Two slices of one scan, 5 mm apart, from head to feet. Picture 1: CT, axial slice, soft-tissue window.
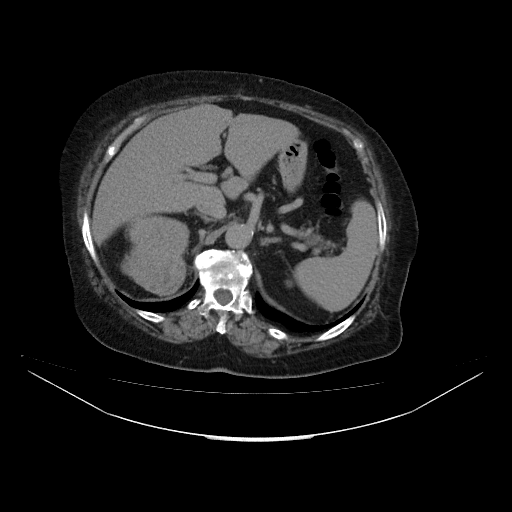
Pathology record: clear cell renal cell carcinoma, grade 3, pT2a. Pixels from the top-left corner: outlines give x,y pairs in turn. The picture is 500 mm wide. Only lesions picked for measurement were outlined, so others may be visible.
- Region outlined for the tumor in the right kidney: 8.2 cm in long axis; outline (144,215,173,219,184,224,187,228,187,240,182,261,185,275,172,293,164,294,149,290,135,283,121,268,122,260,132,250,128,238,128,227,133,220)
- Edge of the tumor thrombus in the inferior vena cava: 1.9 cm in long axis; outline (203,202,211,202,217,207,217,212,214,214,206,213,199,210,199,205)
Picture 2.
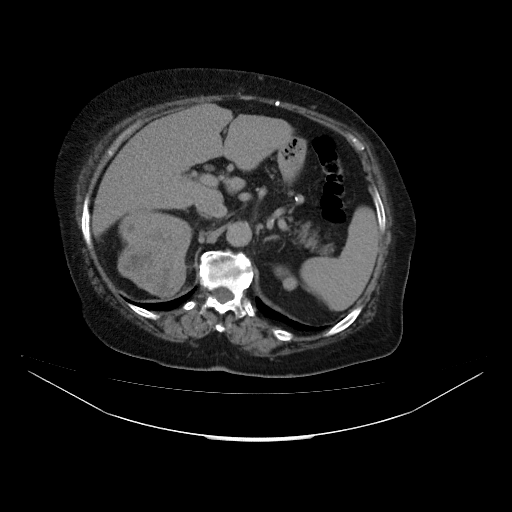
- Region outlined for the tumor in the right kidney: 9.2 × 8.1 cm; outline (133,211,163,212,186,222,191,228,192,237,184,256,185,279,182,287,172,296,166,297,146,290,123,275,117,268,123,245,119,232,119,223)
- Outer part of the tumor thrombus in the inferior vena cava: 2.3 × 1.2 cm; outline (202,201,210,201,219,206,219,209,217,213,207,213,199,210,197,204)